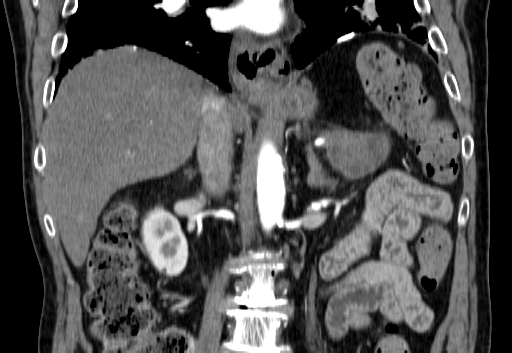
Contrast-enhanced CT (arterial phase), coronal reformat, soft-tissue window (W 360, L 60).
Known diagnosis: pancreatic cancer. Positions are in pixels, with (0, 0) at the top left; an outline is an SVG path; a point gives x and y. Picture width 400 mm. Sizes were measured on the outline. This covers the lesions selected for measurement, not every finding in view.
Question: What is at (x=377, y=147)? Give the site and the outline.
Answer: Tumor in the pancreas, 59 mm in long axis; outline M321 130H361L375 133L382 130L390 141V149L384 163L376 166L372 173L363 178H344L340 172L332 167L326 149L321 147L326 141L317 133Z.